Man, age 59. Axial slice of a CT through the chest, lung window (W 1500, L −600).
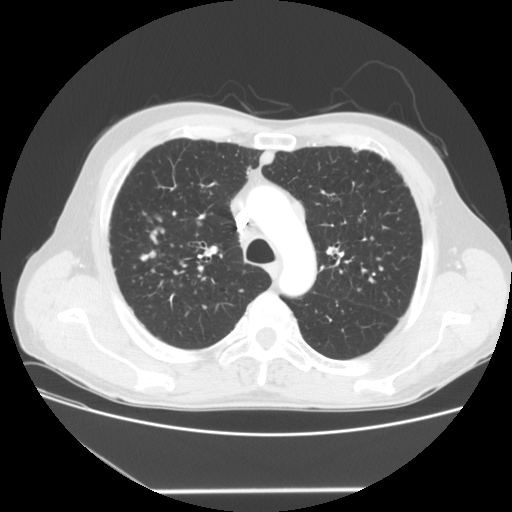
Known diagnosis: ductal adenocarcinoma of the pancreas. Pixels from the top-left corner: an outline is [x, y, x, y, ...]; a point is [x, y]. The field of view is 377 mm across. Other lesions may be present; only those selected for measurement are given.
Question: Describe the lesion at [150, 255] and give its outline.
Answer: Right pulmonary lesion, 12 mm in long axis; outline [154, 249, 155, 256, 152, 258, 148, 258, 145, 262, 142, 262, 141, 259, 142, 254, 148, 254].